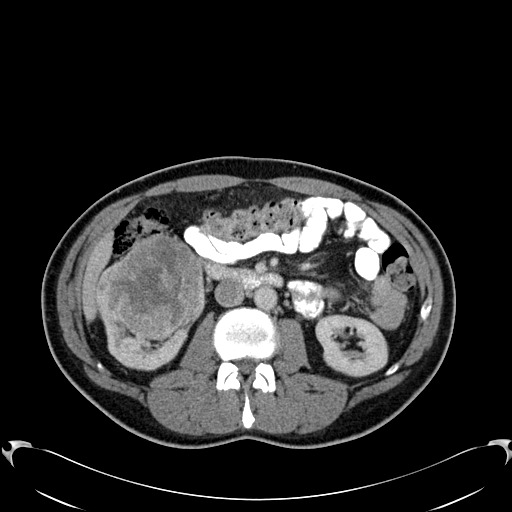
Picture 1: Axial slice of a CT, soft-tissue window (W 350, L 50).
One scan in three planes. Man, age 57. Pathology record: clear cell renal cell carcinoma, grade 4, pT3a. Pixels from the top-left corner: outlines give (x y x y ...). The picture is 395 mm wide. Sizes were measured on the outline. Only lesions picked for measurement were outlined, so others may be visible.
The picture shows a right renal mass, 84 × 75 mm, mean 60 HU; outline (154 237 173 239 188 247 199 262 203 281 203 306 199 316 187 326 163 338 147 338 118 324 103 311 98 299 98 283 104 269 133 246).
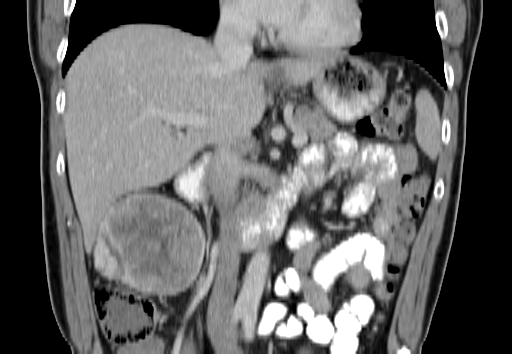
Picture 2: CT, coronal reformat, soft-tissue window (W 350, L 50).
A right renal mass is seen (87 × 72 mm, mean 55 HU); outline (132 191 154 191 188 207 190 212 197 215 198 224 203 230 205 242 199 270 192 282 171 295 155 295 149 291 137 290 136 281 123 266 126 262 123 257 116 255 97 240 99 223 108 207 116 199).
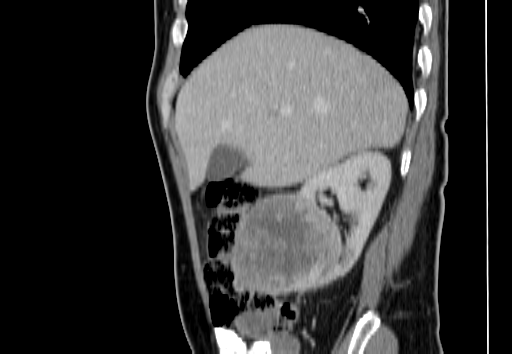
Picture 3: CT, sagittal reformat, soft-tissue window (W 350, L 50).
A right renal mass is seen (89 mm in long axis, about 50 HU); outline (277 191 289 191 300 198 309 199 318 208 324 211 329 220 334 222 340 239 341 255 335 263 326 267 316 267 308 273 299 285 300 290 271 295 240 282 231 270 230 257 242 215 248 212 254 202 265 195 272 195).
Whole right renal mass: 89 × 75 × 81 mm (long axis, short axis, height); volume about 250 mL.